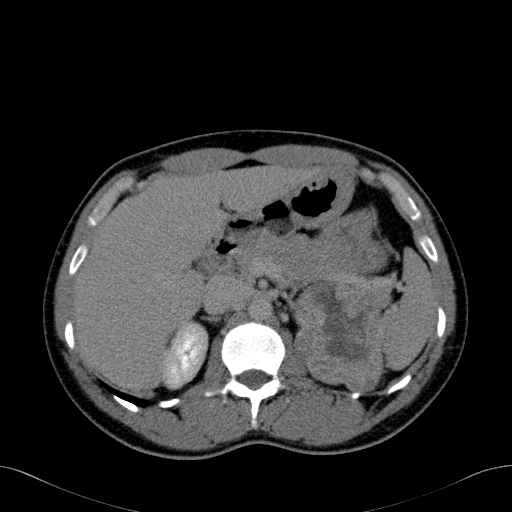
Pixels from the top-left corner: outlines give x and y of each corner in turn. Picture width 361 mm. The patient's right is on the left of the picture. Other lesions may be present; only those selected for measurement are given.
A left renal mass is seen (85 mm in long axis, averaging 60 HU); <outline>319 283 340 284 366 292 379 303 382 316 384 350 382 373 373 387 360 392 351 390 343 383 324 383 315 379 297 354 294 342 299 328 295 318 294 305 305 288</outline>.
Axial slice of a contrast-enhanced CT (delayed phase), soft-tissue window (W 400, L 90).